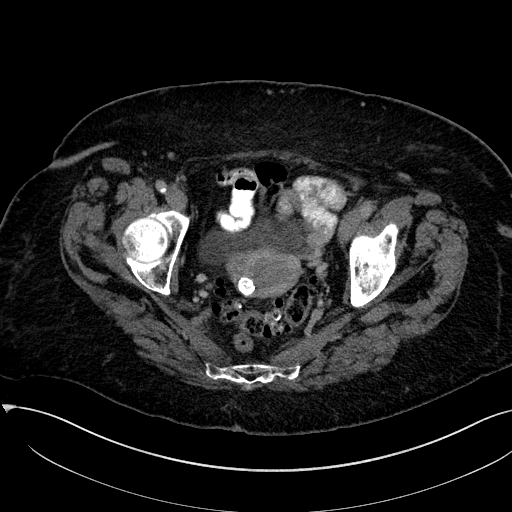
Picture 1: Axial slice of a contrast-enhanced CT, soft-tissue window.
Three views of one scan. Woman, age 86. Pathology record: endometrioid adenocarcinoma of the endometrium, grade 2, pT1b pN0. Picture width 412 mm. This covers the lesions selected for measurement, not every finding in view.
FINDINGS: The uterus with the tumor inside it is seen (60 × 40 mm).
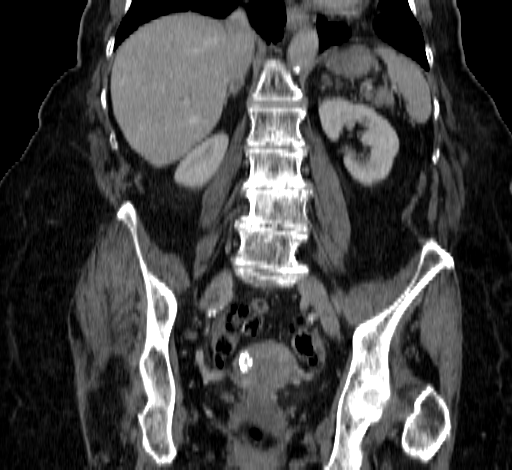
Picture 2: Contrast-enhanced CT, coronal reformat, soft-tissue window.
FINDINGS: The uterus with the tumor inside it is seen (74 × 53 mm).
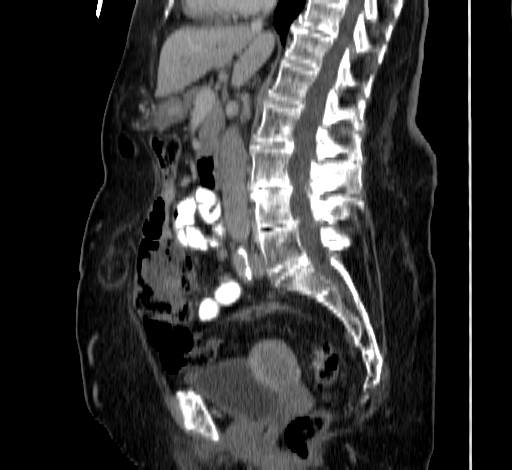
Picture 3: Contrast-enhanced CT, sagittal reformat, soft-tissue window.
FINDINGS: The uterus with the tumor inside it is seen (74 mm in long axis).
Over the whole scan the uterus with the tumor inside it measures 61 × 40 × 72 mm (long axis, short axis, height), about 79 mL.